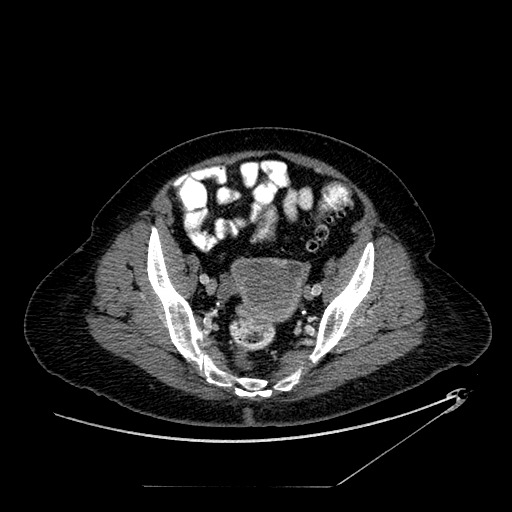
Axial slice of a contrast-enhanced CT, soft-tissue window (W 400, L 90).
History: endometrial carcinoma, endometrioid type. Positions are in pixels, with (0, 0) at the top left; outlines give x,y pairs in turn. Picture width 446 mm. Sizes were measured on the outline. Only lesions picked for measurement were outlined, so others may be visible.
Uterus with the tumor inside it: 6.8 × 6.3 cm; outline (244,257,283,259,303,263,305,272,300,293,287,319,269,322,250,314,232,274,232,265,236,259).